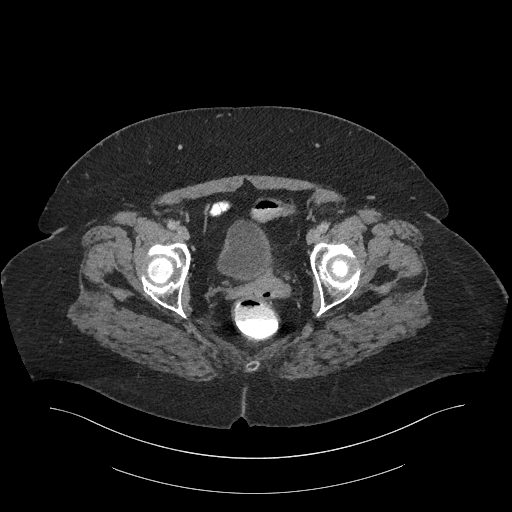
Picture 1: Contrast-enhanced CT (venous phase), axial slice, soft-tissue window (W 400, L 40).
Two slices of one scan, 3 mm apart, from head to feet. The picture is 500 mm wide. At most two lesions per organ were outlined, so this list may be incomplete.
FINDINGS: The uterus is seen (58 × 29 mm, about 40 HU).
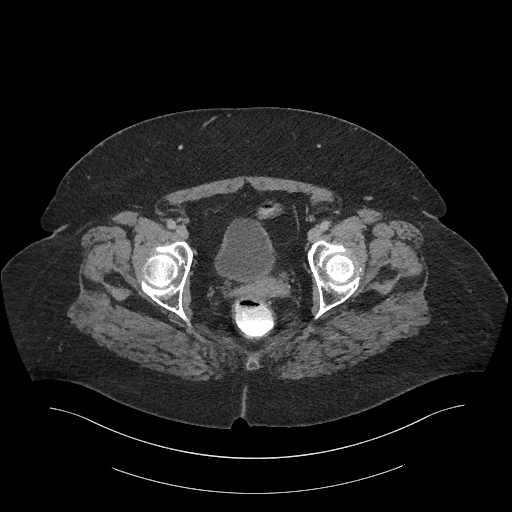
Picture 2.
FINDINGS: Outer part of the uterus: 56 mm in long axis.